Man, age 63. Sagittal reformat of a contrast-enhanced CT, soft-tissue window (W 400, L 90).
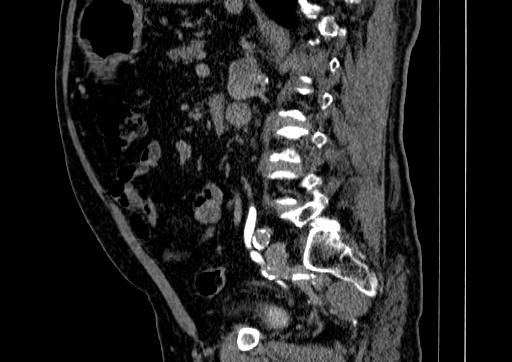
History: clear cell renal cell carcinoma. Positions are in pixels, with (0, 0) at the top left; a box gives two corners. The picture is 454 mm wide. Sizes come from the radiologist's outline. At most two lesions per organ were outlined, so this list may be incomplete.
A retroperitoneal lymph node (no. 1) is seen (27 × 23 mm, averaging 60 HU); box x1=225 y1=101 x2=251 y2=128. A retroperitoneal lymph node (no. 2) is seen (26 mm in short axis, averaging 50 HU); box x1=229 y1=58 x2=261 y2=87.